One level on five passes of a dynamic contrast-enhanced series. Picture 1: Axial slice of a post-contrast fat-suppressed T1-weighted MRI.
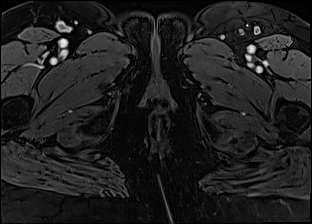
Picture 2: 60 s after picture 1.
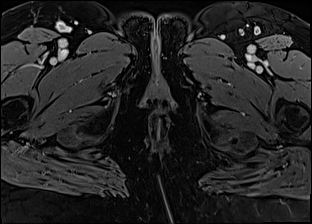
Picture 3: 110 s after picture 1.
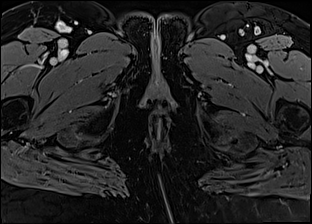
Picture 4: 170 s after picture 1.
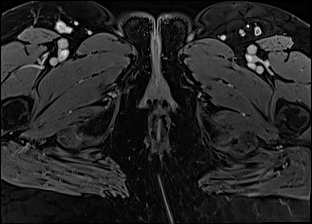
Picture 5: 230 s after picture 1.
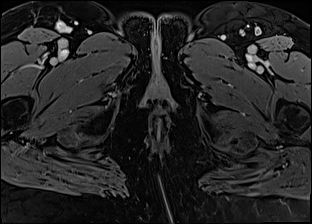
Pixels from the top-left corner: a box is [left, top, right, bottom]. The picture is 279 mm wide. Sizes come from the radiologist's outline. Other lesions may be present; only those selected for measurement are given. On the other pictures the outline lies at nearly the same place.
[{"finding": "right inguinal lymph node", "details": "1.6 × 0.9 cm", "box": "[56, 20, 71, 32]"}]
Signal of the right inguinal lymph node, relative to picture 1: 1.2× on picture 2, 1.2× on picture 3, 1.2× on picture 4 and 1.2× on picture 5.